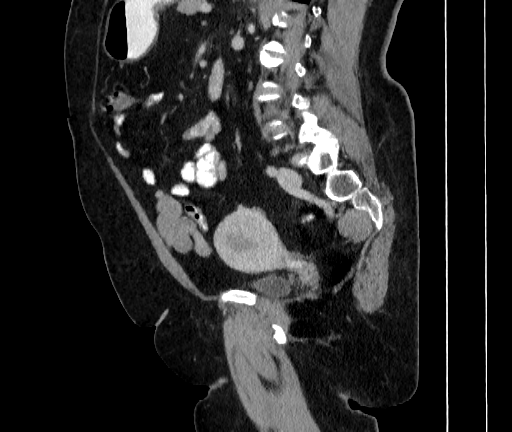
Sagittal reformat of a venous-phase CT, soft-tissue window (W 350, L 50).
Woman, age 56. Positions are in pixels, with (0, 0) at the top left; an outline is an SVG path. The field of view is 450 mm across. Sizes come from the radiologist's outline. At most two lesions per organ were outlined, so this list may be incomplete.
Uterus (wall and tumor together): 10.0 cm in long axis; outline M239 208H252L261 213L272 227L286 250L299 256L294 259L307 261L315 266L317 277L315 284L309 288L303 286L298 275L289 267L245 272L229 267L215 250L213 237L224 217Z.
The tumor in the uterus proved to be endometrial carcinoma, endometrioid type.